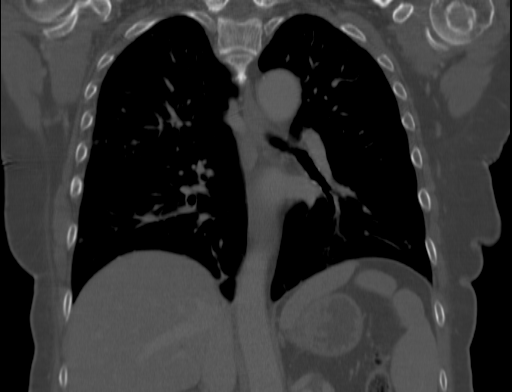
TECHNIQUE: CT, coronal reformat, bone window.
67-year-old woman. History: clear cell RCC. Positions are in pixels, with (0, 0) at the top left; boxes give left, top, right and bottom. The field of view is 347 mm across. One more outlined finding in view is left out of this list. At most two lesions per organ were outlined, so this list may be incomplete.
FINDINGS: A part of the lesion in the left humerus at the edge of the picture is seen; <box>447 1 474 31</box>.